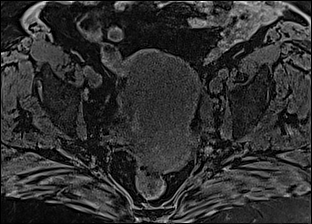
Picture 1: Axial slice of a post-contrast fat-suppressed T1-weighted MRI.
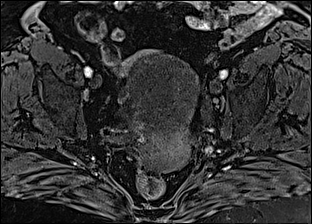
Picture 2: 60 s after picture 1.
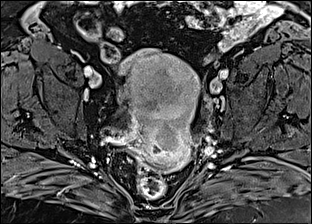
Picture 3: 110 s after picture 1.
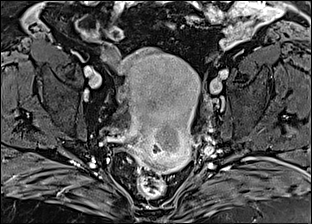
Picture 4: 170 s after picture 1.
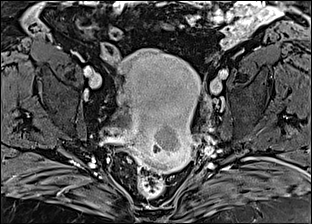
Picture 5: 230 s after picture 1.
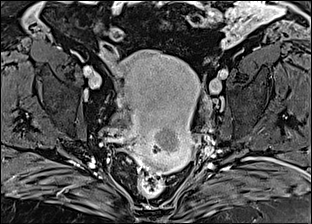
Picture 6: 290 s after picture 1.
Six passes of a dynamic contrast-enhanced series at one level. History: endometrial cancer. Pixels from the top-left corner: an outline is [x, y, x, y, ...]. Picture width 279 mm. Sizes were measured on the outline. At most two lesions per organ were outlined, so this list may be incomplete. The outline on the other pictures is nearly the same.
- Uterus (wall and tumor together): 106 × 64 mm; outline [160, 55, 170, 55, 184, 61, 198, 80, 197, 97, 188, 124, 193, 150, 185, 166, 172, 172, 163, 172, 143, 164, 135, 153, 127, 86, 129, 72, 137, 62]